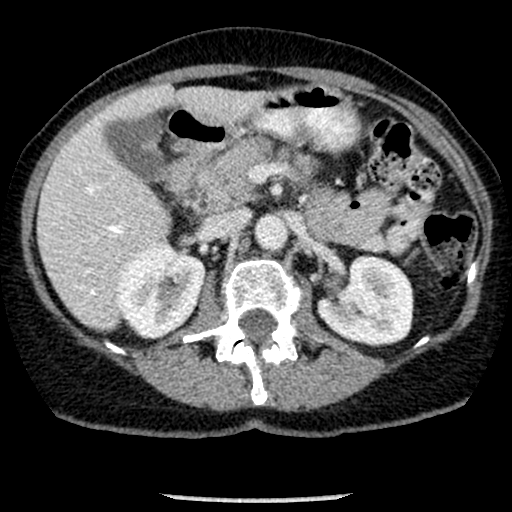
Picture 1: Axial slice of a contrast-enhanced CT, soft-tissue window (W 350, L 50).
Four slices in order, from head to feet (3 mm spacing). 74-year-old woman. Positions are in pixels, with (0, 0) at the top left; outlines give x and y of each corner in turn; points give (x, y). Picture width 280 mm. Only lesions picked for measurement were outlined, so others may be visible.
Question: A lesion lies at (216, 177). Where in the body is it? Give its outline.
Answer: Edge of the mass in the pancreas, 1.2 × 1.1 cm; <outline>219 165 227 166 231 173 231 176 229 181 223 183 217 183 212 180 211 175 211 171 213 168</outline>.
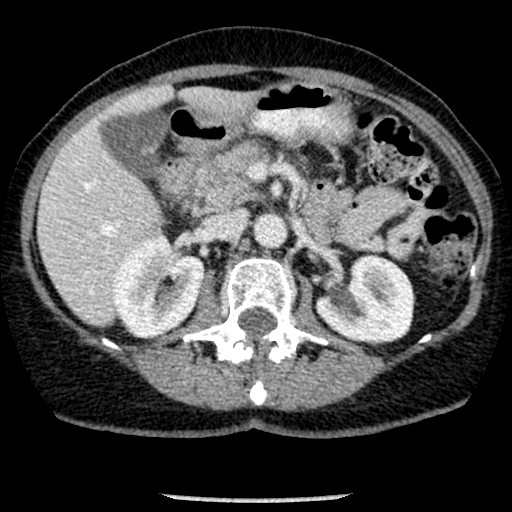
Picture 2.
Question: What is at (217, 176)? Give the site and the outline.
Answer: Mass in the pancreas, 1.5 × 1.4 cm, mean 90 HU; <outline>213 163 224 163 228 164 231 169 231 180 227 184 220 186 211 185 206 173 210 164</outline>.
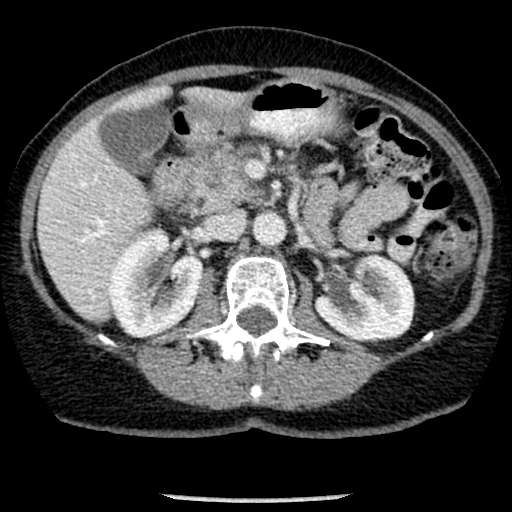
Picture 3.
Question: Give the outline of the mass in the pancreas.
Answer: <outline>214 158 222 158 228 161 232 168 233 174 232 182 228 187 223 189 211 189 205 186 202 180 201 172 204 164 208 160</outline>, 1.9 × 1.9 cm, about 85 HU.
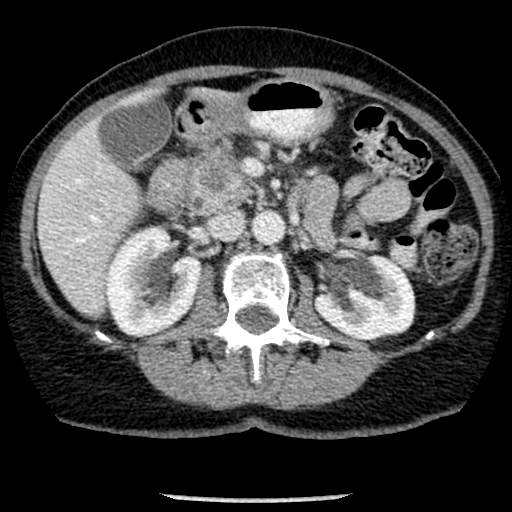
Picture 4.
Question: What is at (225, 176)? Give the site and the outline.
Answer: Mass in the pancreas, 2.2 cm in long axis, mean 75 HU; <outline>218 154 225 156 231 160 234 167 233 183 229 189 224 191 210 191 202 187 199 180 198 166 204 157 209 155</outline>.